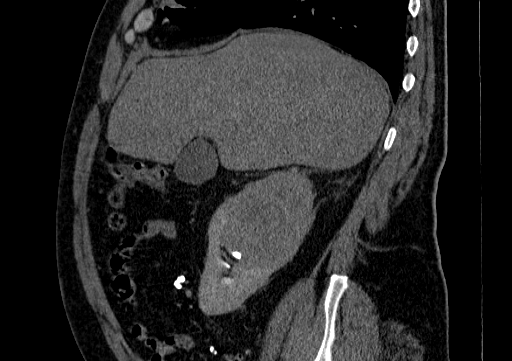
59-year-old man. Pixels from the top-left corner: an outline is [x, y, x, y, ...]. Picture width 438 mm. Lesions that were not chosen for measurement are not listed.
FINDINGS: Right renal mass: 10.0 × 7.7 cm; outline [294, 171, 308, 175, 304, 177, 311, 182, 313, 190, 310, 214, 313, 216, 308, 221, 308, 228, 302, 242, 288, 262, 276, 269, 263, 272, 243, 271, 238, 266, 242, 261, 241, 251, 228, 248, 228, 245, 217, 241, 208, 233, 214, 210, 265, 173].
IMPRESSION: Pathology of the right renal mass: renal cell carcinoma of the clear cell type.
Sagittal reformat of a contrast-enhanced CT (delayed phase), soft-tissue window.